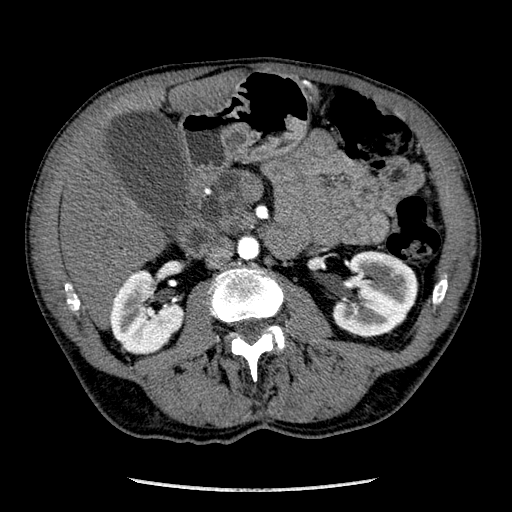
Axial slice of an arterial-phase CT, soft-tissue window (W 300, L 70).
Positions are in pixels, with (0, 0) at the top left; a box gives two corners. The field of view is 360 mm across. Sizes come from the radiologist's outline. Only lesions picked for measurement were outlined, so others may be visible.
Measured lesion: Pancreatic head mass: 26 × 21 mm, mean 50 HU; box x1=220 y1=204 x2=256 y2=235.
Tissue diagnosis of the pancreatic head mass: pancreatic ductal adenocarcinoma.